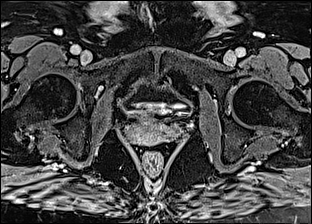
Axial slice of a post-contrast fat-suppressed T1-weighted MRI.
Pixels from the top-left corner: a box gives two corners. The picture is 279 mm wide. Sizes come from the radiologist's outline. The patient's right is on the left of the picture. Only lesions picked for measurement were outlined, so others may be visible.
- Edge of the uterus: 4.5 cm in long axis; box x1=126 y1=118 x2=175 y2=145